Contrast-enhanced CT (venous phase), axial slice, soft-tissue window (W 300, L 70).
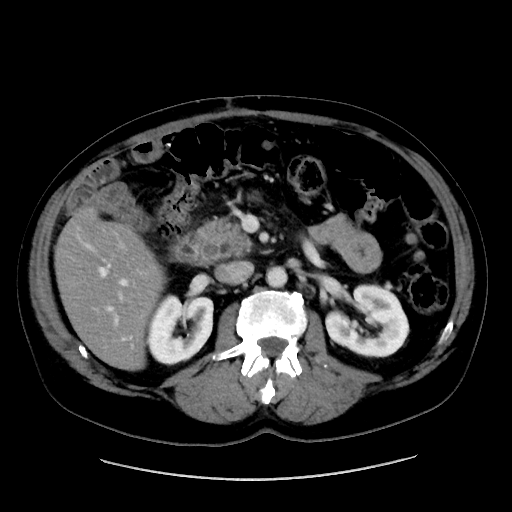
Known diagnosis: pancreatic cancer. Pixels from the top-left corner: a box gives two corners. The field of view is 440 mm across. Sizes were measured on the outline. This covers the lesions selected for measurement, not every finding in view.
FINDINGS: A tumor in the pancreas is seen (1.6 × 1.6 cm, about 55 HU); box x1=201 y1=241 x2=218 y2=258.